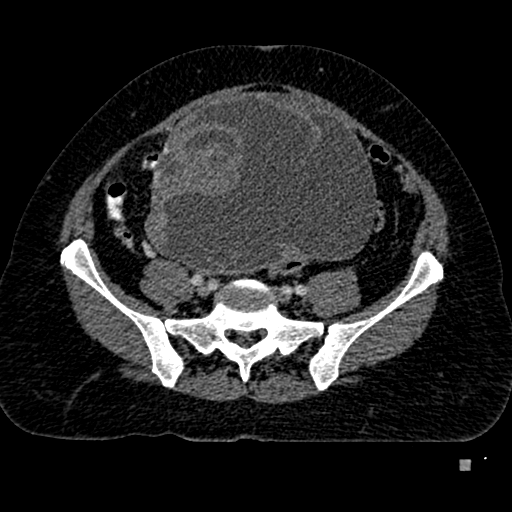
Picture 1: Axial slice of a contrast-enhanced CT (venous phase), soft-tissue window.
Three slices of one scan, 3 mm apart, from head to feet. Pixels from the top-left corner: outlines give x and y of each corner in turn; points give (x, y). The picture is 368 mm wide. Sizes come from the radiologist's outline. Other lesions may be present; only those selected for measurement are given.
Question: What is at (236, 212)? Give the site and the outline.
Answer: Tumor-bearing uterus, 16.8 × 12.4 cm; <outline>265 92 292 96 331 112 347 124 357 139 373 176 375 211 372 226 362 246 352 258 340 261 281 257 250 270 233 273 203 271 163 256 151 242 146 221 156 166 169 132 182 117 201 106 237 93</outline>.
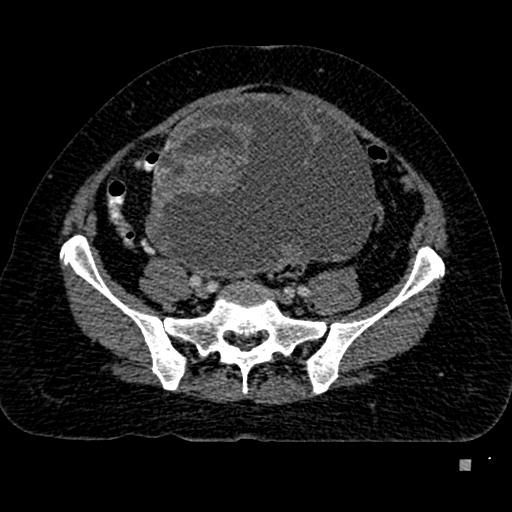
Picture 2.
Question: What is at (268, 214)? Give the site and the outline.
Answer: Tumor-bearing uterus, 16.8 × 12.7 cm; <outline>236 94 281 95 320 107 347 126 359 144 372 174 375 207 371 227 359 251 352 257 341 260 282 258 255 272 238 275 196 272 165 256 152 244 147 233 146 218 152 202 153 174 172 129 187 115</outline>.
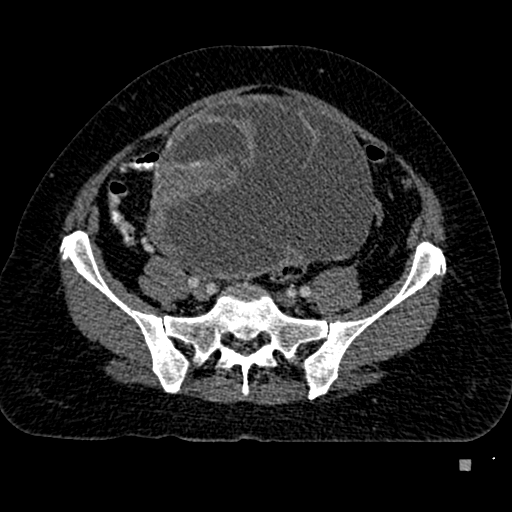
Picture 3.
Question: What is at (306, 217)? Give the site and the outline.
Answer: Tumor-bearing uterus, 16.6 × 12.8 cm; <outline>251 94 281 96 317 108 331 115 347 128 356 141 371 176 374 207 370 227 359 248 351 257 339 260 291 259 256 275 238 278 217 278 198 274 169 258 154 243 148 230 148 215 158 158 173 130 186 117 210 104 235 96</outline>.
Tissue diagnosis of the tumor in the uterus: endometrial carcinoma, endometrioid type.